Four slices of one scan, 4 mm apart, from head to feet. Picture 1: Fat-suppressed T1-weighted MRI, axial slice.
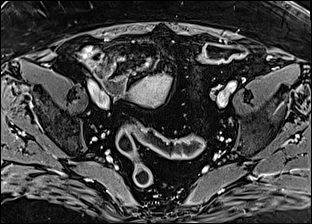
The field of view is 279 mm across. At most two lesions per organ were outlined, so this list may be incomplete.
- Uterus: 42 × 29 mm
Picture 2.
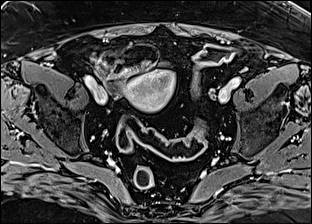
- Tumor-bearing uterus: 51 × 36 mm
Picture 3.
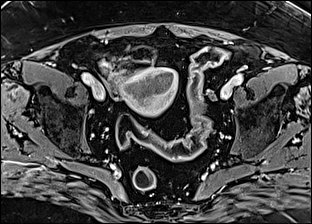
- Tumor-bearing uterus: 55 × 44 mm
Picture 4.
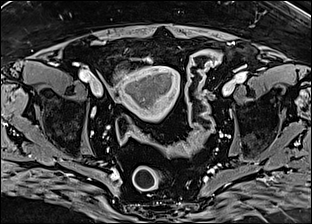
- Tumor-bearing uterus: 59 × 50 mm
Pathology of the tumor in the uterus: endometrioid endometrial carcinoma.